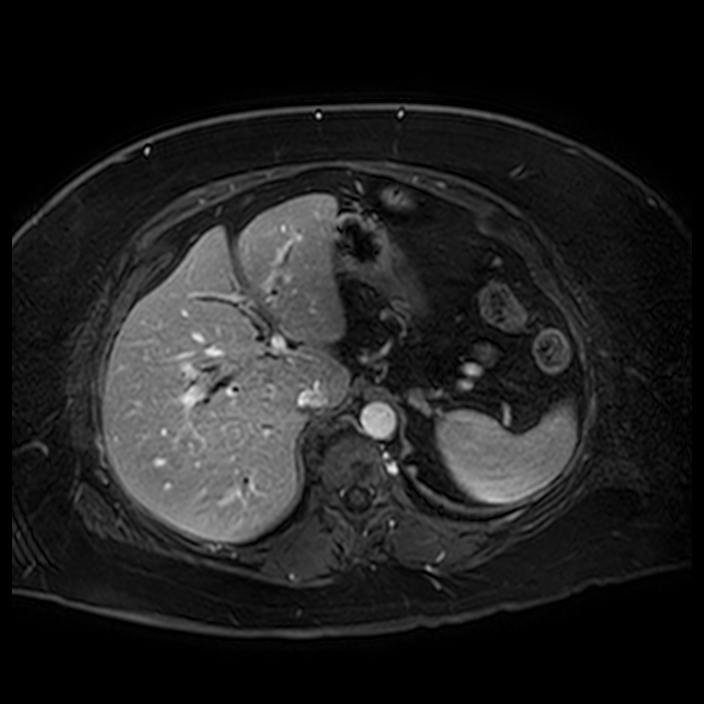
Post-contrast fat-suppressed T1-weighted MRI, axial slice.
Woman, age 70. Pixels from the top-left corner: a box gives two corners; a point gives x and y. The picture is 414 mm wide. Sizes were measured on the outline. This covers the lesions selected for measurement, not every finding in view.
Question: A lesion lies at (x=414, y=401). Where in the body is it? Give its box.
Answer: Outer part of the left adrenal lesion, 11 mm in long axis; box x1=407 y1=388 x2=424 y2=404.